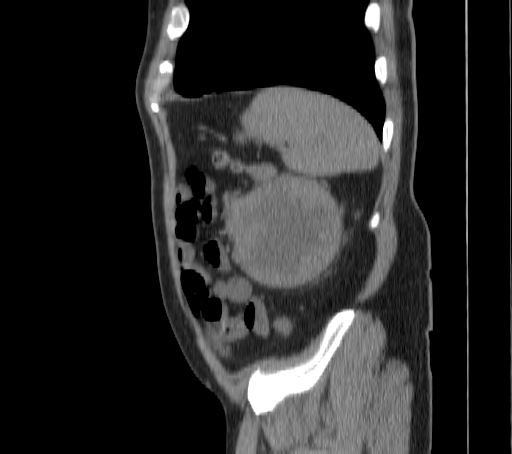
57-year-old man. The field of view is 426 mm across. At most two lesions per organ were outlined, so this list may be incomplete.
Measured lesion:
- Mass in the left kidney: 9.8 cm in long axis
The mass in the left kidney proved to be clear cell renal cell carcinoma.
Sagittal reformat of a CT without IV contrast, soft-tissue window.